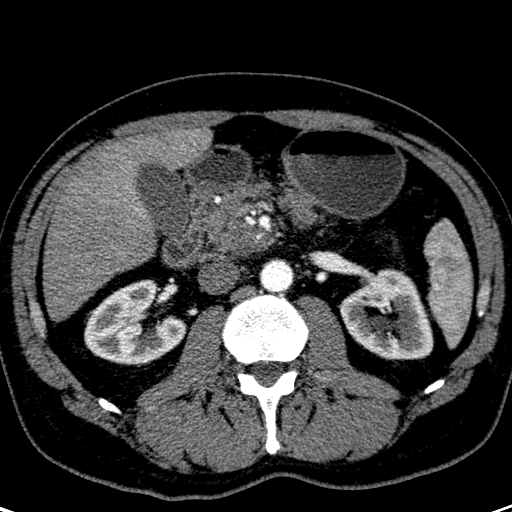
Picture 1: Axial slice of an arterial-phase CT, soft-tissue window (W 300, L 70), mean of 5 thin slices. 322 mm wide.
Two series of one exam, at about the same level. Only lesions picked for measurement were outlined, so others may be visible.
- Pancreatic head mass: 4.1 × 3.0 cm, averaging 55 HU
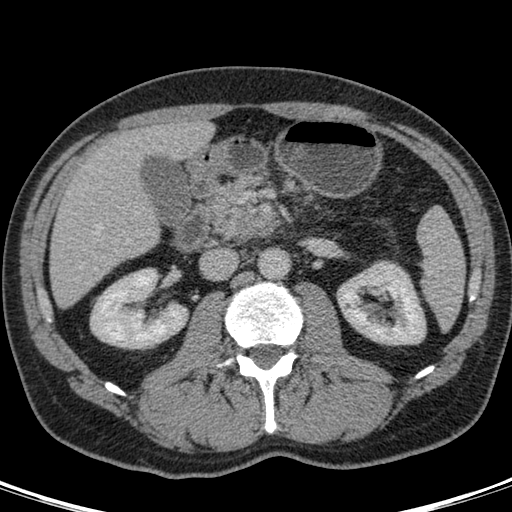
Picture 2: Axial slice of a contrast-enhanced CT (venous phase), soft-tissue window (W 400, L 40), mean of 5 thin slices. 335 mm wide.
- Pancreatic head mass: 3.6 × 3.1 cm, averaging 65 HU
Mean attenuation of the pancreatic head mass: 55 HU on picture 1 (arterial phase) and 65 HU on picture 2 (venous phase).
Pathology of the pancreatic head mass: pancreatic ductal adenocarcinoma.